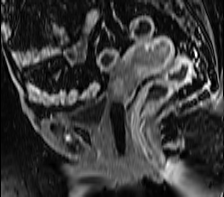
Post-contrast fat-suppressed T1-weighted MRI, sagittal reformat.
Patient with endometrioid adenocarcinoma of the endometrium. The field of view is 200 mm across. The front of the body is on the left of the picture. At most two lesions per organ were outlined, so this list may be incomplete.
- Endometrial mass: 4.7 × 2.1 cm